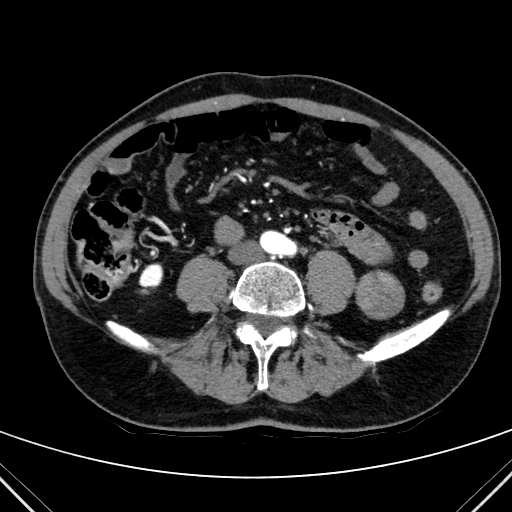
Picture 1: Axial slice of a contrast-enhanced CT (arterial phase), soft-tissue window (W 350, L 50).
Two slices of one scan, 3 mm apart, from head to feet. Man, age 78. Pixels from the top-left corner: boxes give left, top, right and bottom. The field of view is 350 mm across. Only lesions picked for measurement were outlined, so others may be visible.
[{"finding": "mass in the left kidney", "details": "3.5 × 3.3 cm", "box": "<box>356 270 404 318</box>"}]
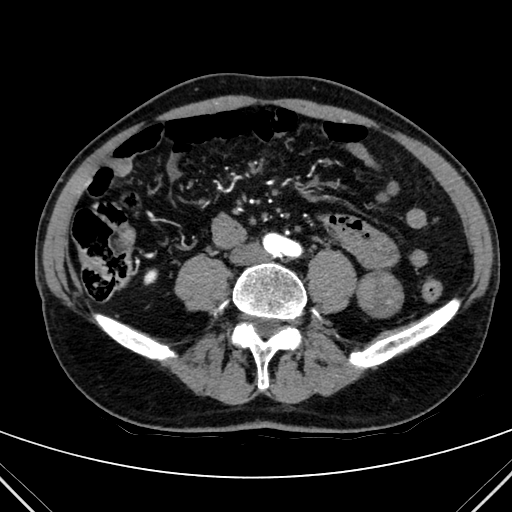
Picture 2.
[{"finding": "mass in the left kidney", "details": "3.3 × 3.2 cm", "box": "<box>356 271 403 317</box>"}]
Pathology of the mass in the left kidney: clear cell renal cell carcinoma.